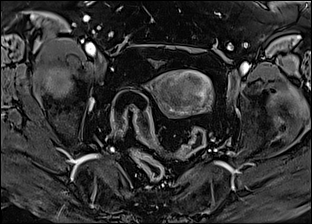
Picture 1: Post-contrast fat-suppressed T1-weighted MRI, oblique axial slice.
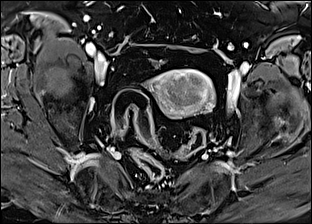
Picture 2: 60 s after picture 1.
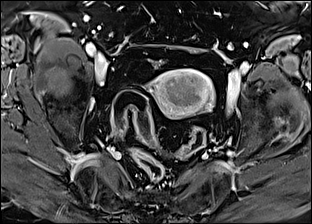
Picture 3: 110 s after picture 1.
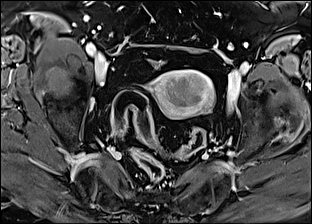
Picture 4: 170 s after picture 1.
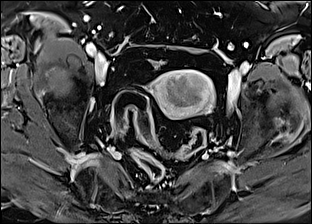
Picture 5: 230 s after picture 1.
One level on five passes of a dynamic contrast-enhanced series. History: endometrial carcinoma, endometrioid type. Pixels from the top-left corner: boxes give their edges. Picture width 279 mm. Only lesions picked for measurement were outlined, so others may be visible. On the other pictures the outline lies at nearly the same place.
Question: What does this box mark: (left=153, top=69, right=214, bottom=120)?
Answer: Tumor-bearing uterus.